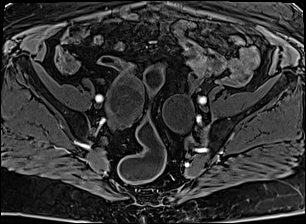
Picture 1: Post-contrast fat-suppressed T1-weighted MRI, axial slice.
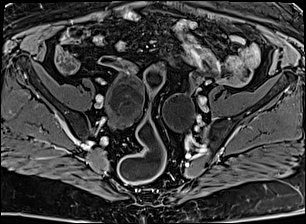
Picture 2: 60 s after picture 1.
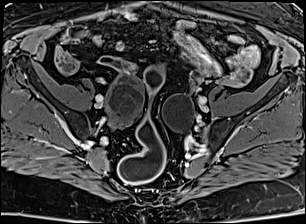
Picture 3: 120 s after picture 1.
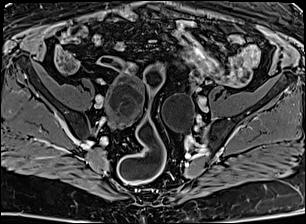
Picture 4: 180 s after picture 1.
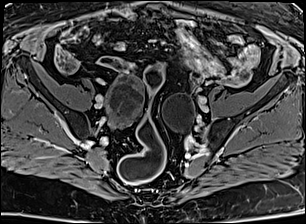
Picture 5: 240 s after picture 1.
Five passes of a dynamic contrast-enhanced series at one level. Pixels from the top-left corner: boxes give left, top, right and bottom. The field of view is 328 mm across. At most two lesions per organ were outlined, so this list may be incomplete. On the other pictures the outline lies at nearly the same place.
FINDINGS:
1. The picture shows a right ovarian mass, 65 mm in long axis; <box>104 73 144 130</box>.
2. A left ovarian lesion is seen (44 × 37 mm); <box>162 93 195 133</box>.
Signal of the right ovarian mass, relative to picture 1: 1.1× on picture 2, 1.1× on picture 3, 1.1× on picture 4 and 1.2× on picture 5.